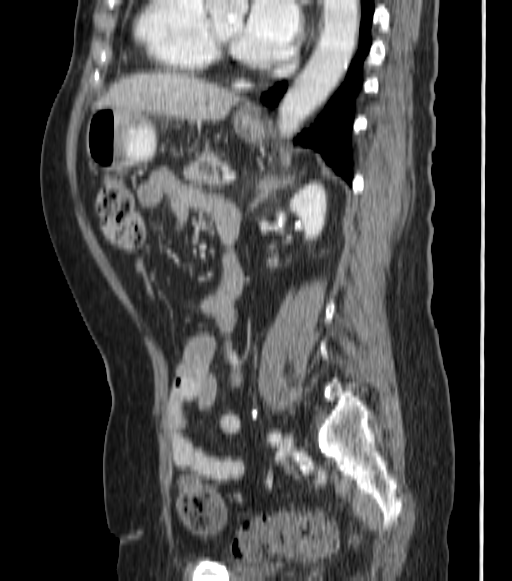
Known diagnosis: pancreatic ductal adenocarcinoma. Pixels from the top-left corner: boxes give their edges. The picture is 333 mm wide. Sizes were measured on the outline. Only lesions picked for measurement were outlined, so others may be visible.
The picture shows the outlined region along the pancreatic duct (part 1 of 2), 16 × 12 mm, averaging 40 HU; box (left=195, top=161, right=217, bottom=179). The outlined region along the pancreatic duct (part 2 of 2) is seen (6 × 3 mm); box (left=207, top=184, right=215, bottom=188).
Sagittal reformat of a contrast-enhanced CT, soft-tissue window (W 400, L 40).